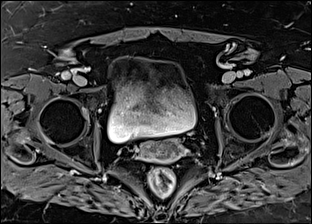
Post-contrast fat-suppressed T1-weighted MRI, axial slice.
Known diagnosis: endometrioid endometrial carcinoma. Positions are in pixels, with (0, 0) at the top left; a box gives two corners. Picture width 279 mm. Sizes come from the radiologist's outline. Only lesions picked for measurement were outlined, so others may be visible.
The edge of the uterus is seen (21 × 19 mm); box x1=151 y1=140 x2=172 y2=159.